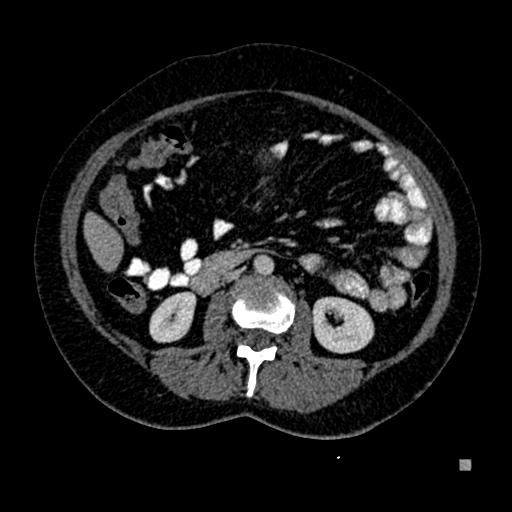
Picture 1: Axial slice of a contrast-enhanced CT (venous phase), soft-tissue window.
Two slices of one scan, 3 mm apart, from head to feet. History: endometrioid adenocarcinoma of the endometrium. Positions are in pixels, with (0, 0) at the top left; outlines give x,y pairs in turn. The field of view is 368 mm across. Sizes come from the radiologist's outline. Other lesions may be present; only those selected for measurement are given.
The picture shows the outer part of the uterus, 19 × 15 mm; outline (263,148,276,155,277,165,275,169,267,170,255,165,254,154,257,149).
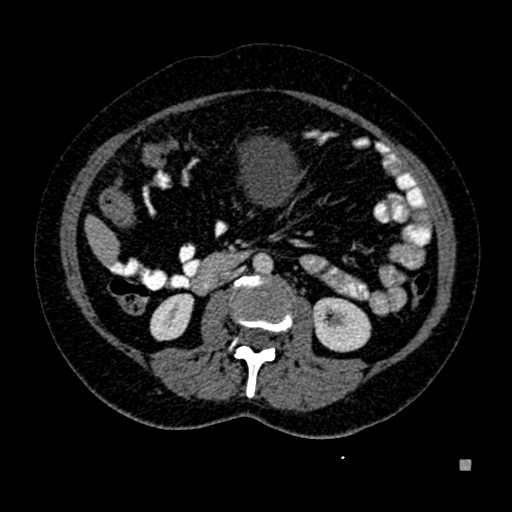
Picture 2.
The outer part of the uterus is seen (54 × 40 mm); outline (259,135,279,140,288,147,293,160,293,182,289,196,284,203,271,208,258,207,252,203,243,186,239,169,239,152,242,143).